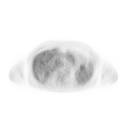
PET, axial slice, inverted gray scale from SUV 0 to 5.
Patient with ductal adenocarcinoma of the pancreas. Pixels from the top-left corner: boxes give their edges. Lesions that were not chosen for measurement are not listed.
Measured lesion:
- Region outlined for the mass in the tail of the pancreas: mean SUV about 2.1; box (left=80, top=64, right=84, bottom=71)